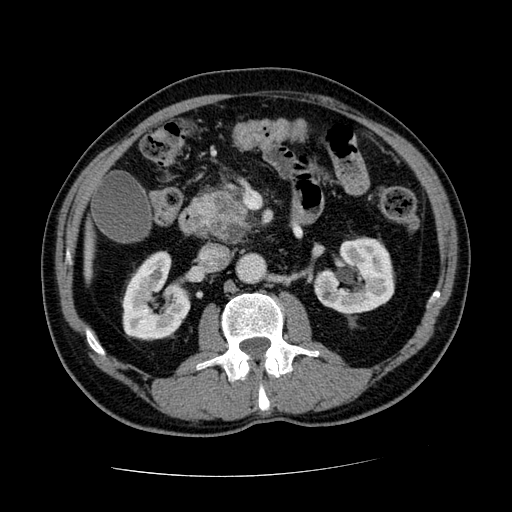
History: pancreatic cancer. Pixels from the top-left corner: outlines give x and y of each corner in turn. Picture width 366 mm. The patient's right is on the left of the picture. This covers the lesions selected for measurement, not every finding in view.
FINDINGS: The picture shows the region outlined for the tumor in the pancreas, 4.3 × 3.5 cm; <outline>224 190 240 199 248 217 243 236 234 241 224 241 210 235 191 209 198 197</outline>.
CT, axial slice, soft-tissue window.